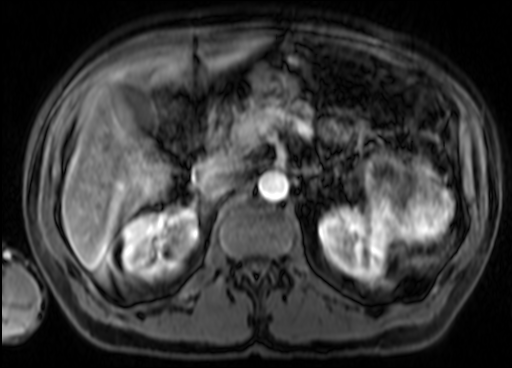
Picture 1: Post-contrast fat-suppressed T1-weighted MRI, axial slice.
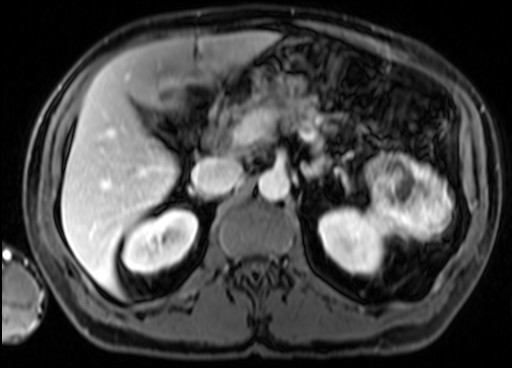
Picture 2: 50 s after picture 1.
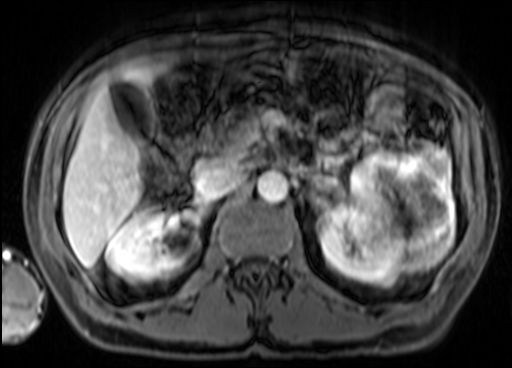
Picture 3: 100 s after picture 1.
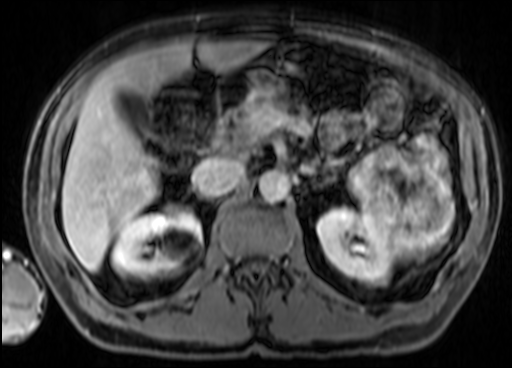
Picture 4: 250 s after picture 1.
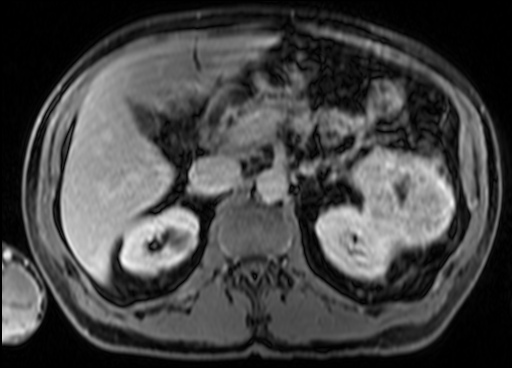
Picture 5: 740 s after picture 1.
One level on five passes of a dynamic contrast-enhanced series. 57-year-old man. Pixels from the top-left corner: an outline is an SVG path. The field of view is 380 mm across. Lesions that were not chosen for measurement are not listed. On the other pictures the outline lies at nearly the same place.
The picture shows a mass in the left kidney, 84 mm in long axis; outline M376 146H388L402 152L429 156L439 165L442 174L451 184L452 208L449 221L438 237L423 246L408 249L391 244L362 214V193L350 183L351 167L356 158Z.
Tissue diagnosis of the mass in the left kidney: clear cell RCC.